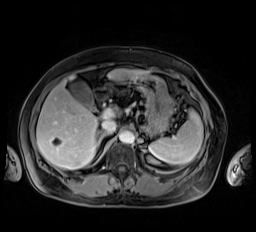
TECHNIQUE: Axial slice of a post-contrast fat-suppressed T1-weighted MRI.
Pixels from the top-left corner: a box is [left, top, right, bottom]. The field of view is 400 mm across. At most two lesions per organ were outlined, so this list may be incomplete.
FINDINGS: A hepatic lesion is seen (1.7 × 1.4 cm); box [52, 137, 62, 145].